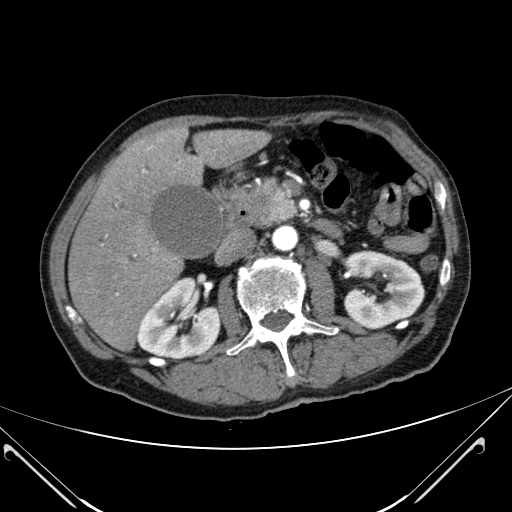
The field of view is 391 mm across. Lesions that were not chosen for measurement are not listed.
Selected for measurement: The picture shows a tumor in the head of the pancreas, 19 mm in long axis, mean 65 HU.
Tissue diagnosis of the tumor in the head of the pancreas: ductal adenocarcinoma of the pancreas.
Axial slice of a contrast-enhanced CT, soft-tissue window (W 350, L 50), mean of 3 thin slices.